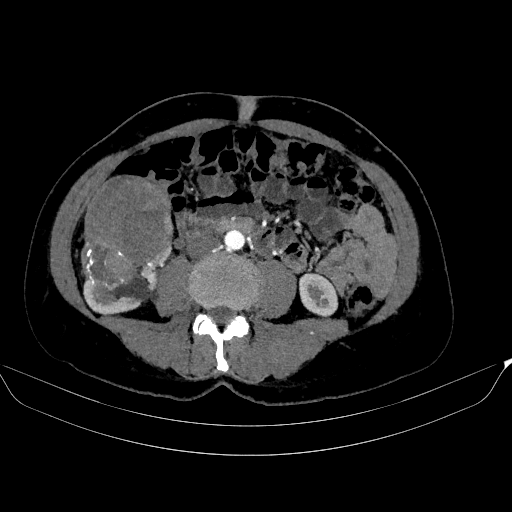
Picture 1: Axial slice of an arterial-phase CT, soft-tissue window (W 300, L 70).
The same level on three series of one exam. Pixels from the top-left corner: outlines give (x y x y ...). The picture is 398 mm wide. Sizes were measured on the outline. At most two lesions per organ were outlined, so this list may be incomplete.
The picture shows a lesion in the right kidney, 47 × 32 mm, averaging 60 HU; outline (95 240 116 250 135 268 133 279 113 288 104 288 91 282 84 272 81 257 85 241). The picture shows a mass in the right kidney, 72 × 70 mm, about 45 HU; outline (119 176 134 176 161 186 170 204 171 236 142 265 134 264 118 249 90 236 85 228 86 213 95 192 102 183).
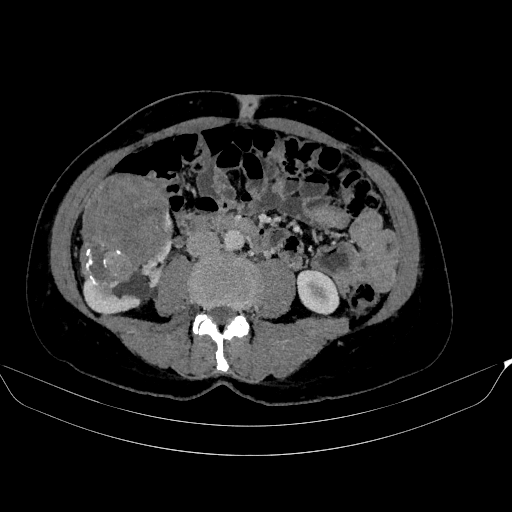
Picture 2: Axial slice of a venous-phase CT, soft-tissue window (W 300, L 70).
A lesion in the right kidney is seen (44 mm in long axis, averaging 70 HU); outline (89 243 98 243 121 252 131 265 132 270 128 279 107 288 89 281 84 275 81 265 80 253 82 247). A mass in the right kidney is seen (73 mm in long axis, averaging 50 HU); outline (130 174 156 185 166 198 171 233 160 254 149 261 136 263 123 252 86 238 84 235 83 215 94 189 112 175).
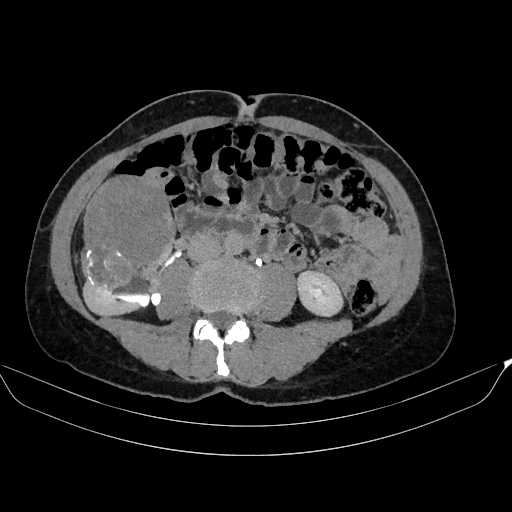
Picture 3: Delayed-phase CT, axial slice, soft-tissue window (W 350, L 50).
The picture shows a lesion in the right kidney, 45 mm in long axis, about 60 HU; outline (93 244 100 245 119 252 133 268 133 275 131 280 125 285 107 290 95 287 90 284 84 275 81 264 81 257 85 246). A mass in the right kidney is seen (73 mm in long axis, averaging 45 HU); outline (114 177 143 178 163 190 174 226 171 244 161 256 142 266 134 266 123 253 113 247 90 241 86 234 84 217 91 197 104 182).
Mean attenuation of the mass in the right kidney: 45 HU on picture 1 (arterial phase), 50 HU on picture 2 (venous phase) and 45 HU on picture 3 (delayed phase).
The mass in the right kidney proved to be renal cell carcinoma of the clear cell type.